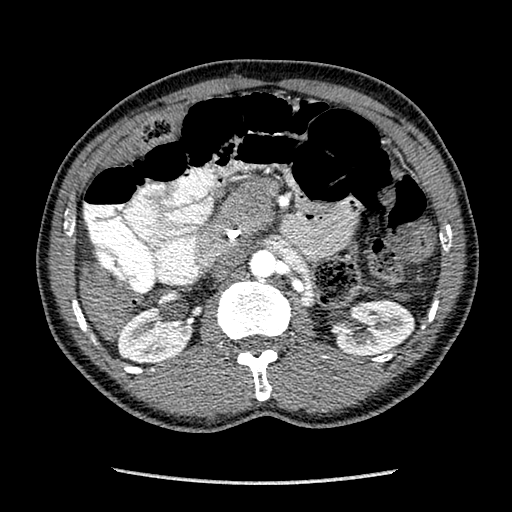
Picture 1: Contrast-enhanced CT, axial slice, soft-tissue window (W 350, L 50), mean of 3 thin slices.
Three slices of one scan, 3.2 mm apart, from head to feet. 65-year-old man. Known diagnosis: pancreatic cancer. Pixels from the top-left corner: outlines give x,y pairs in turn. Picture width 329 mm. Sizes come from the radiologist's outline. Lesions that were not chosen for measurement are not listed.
Selected for measurement:
- Tumor in the pancreas: 4.0 × 3.3 cm, about 105 HU; outline (250,184,269,189,275,197,277,209,265,233,255,238,238,239,222,231,220,211,232,193)
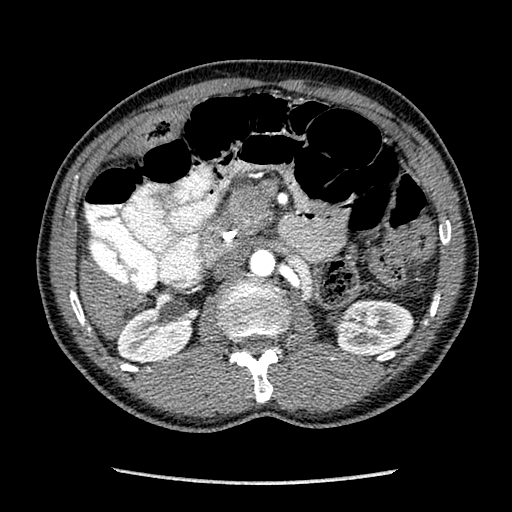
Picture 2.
- Tumor in the pancreas: 3.4 × 3.2 cm, mean 80 HU; outline (245,185,260,188,274,202,274,209,263,231,255,236,249,236,233,229,226,219,226,206,230,196,236,189)
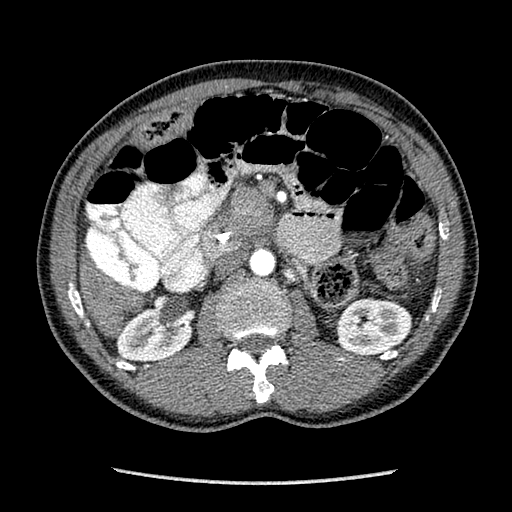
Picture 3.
- Tumor in the pancreas: 3.2 × 2.7 cm, about 85 HU; outline (239,186,253,186,259,188,267,194,270,201,270,209,266,220,260,230,255,233,250,233,242,229,234,223,231,217,231,200,236,188)